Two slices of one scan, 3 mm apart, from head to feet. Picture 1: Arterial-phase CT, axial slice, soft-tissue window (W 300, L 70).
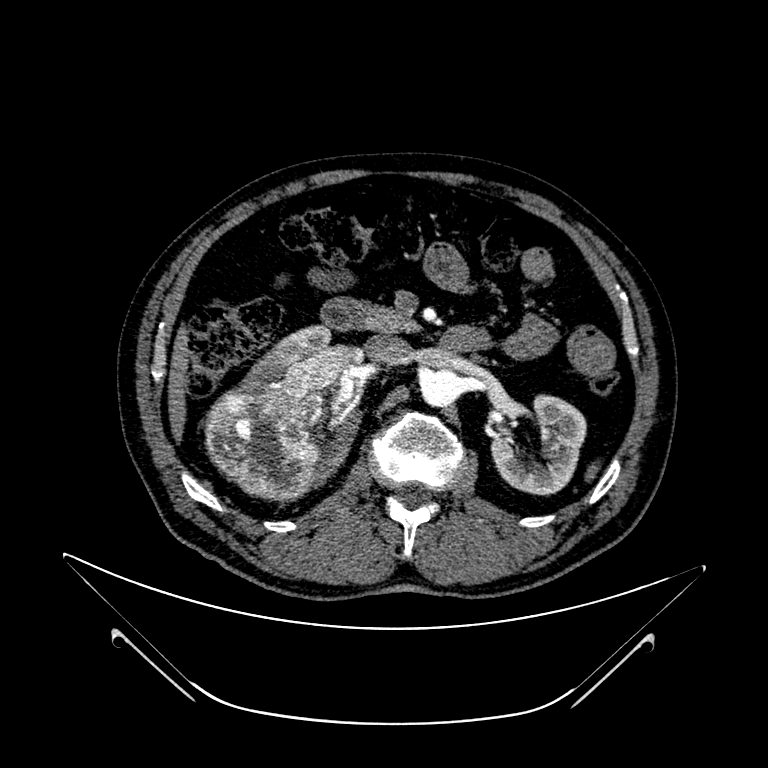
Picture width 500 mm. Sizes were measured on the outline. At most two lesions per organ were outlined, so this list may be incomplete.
- Outlined region in the right kidney: 118 × 87 mm
- Left renal mass: 20 × 12 mm
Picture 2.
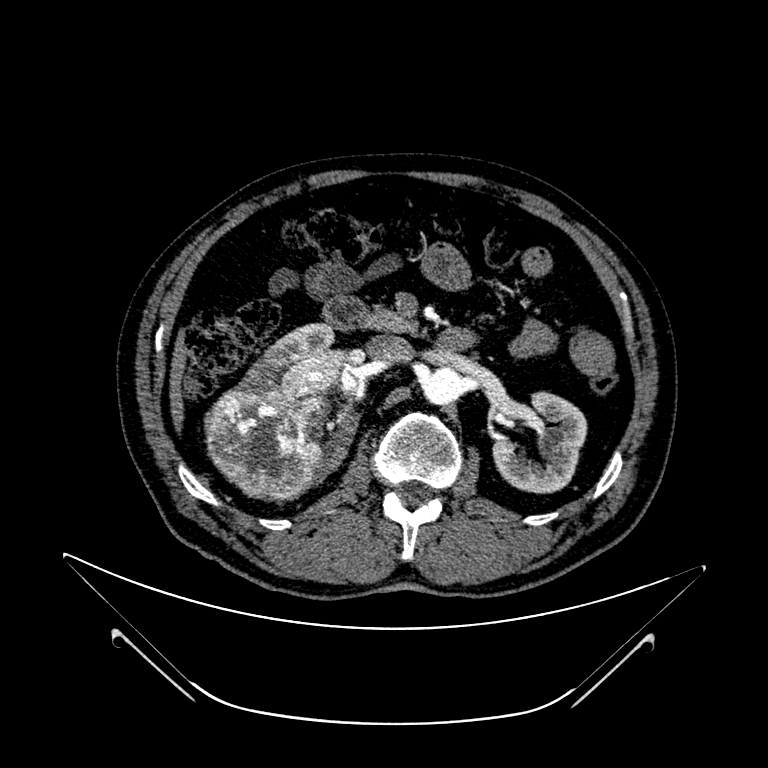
- Outlined region in the right kidney: 113 × 88 mm
- Left renal mass: 23 × 16 mm